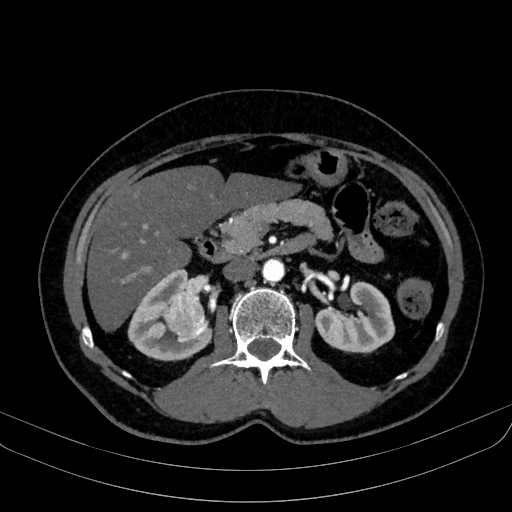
Axial slice of a contrast-enhanced CT (arterial phase), soft-tissue window.
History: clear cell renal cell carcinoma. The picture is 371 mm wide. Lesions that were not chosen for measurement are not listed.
A right renal mass is seen (32 mm in long axis).